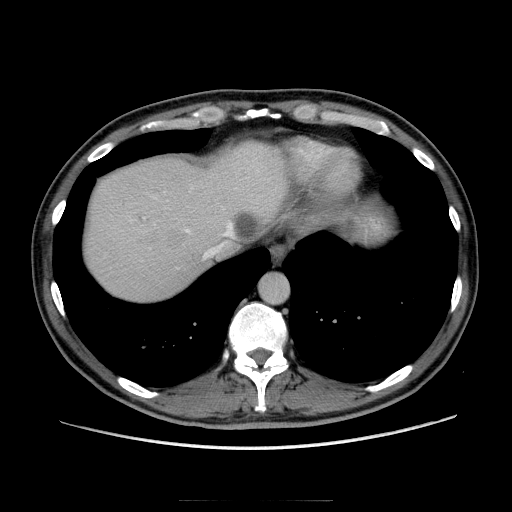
Picture 1: Contrast-enhanced CT, axial slice, soft-tissue window (W 360, L 60).
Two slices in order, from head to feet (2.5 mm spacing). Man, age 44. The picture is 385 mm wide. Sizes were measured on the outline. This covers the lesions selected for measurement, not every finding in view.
Hepatic lesion: 2.2 × 2.0 cm.
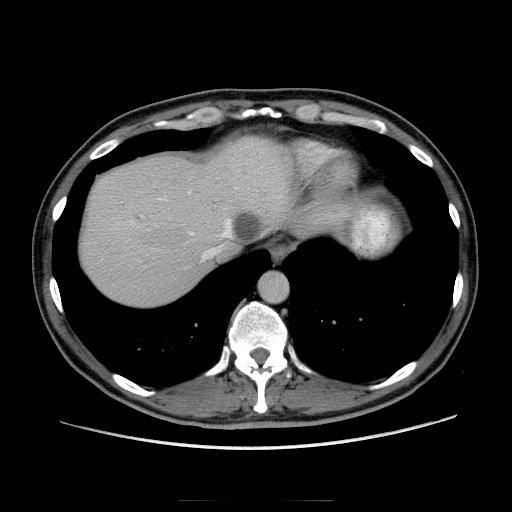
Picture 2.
A hepatic lesion is seen (2.5 × 2.3 cm).